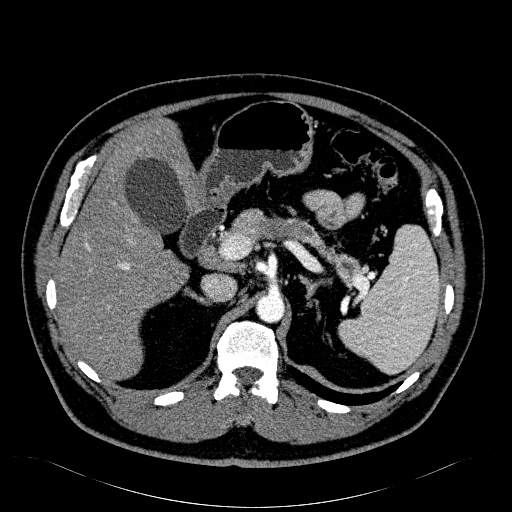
Picture 1: Contrast-enhanced CT, axial slice, soft-tissue window.
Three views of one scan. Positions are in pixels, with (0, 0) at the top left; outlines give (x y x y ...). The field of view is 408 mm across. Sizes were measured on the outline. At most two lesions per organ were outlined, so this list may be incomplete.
- Pancreatic body mass: 48 mm in long axis; outline (264 217 269 220 303 219 311 225 314 234 309 239 288 237 263 241 256 236 255 228)
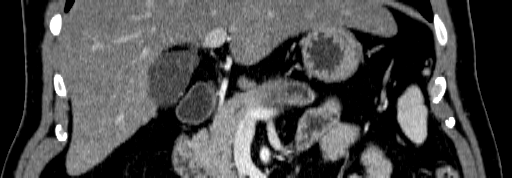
Picture 2: Coronal reformat of a contrast-enhanced CT, soft-tissue window.
| Finding | Details | Position |
|---|---|---|
| Outer part of the lymph node | 14 × 9 mm | outline (245 76 249 78 255 86 240 87 238 84 240 78) |
| Pancreatic body mass | 47 × 18 mm | outline (264 80 295 80 308 88 313 98 307 102 258 102 255 98 255 90) |
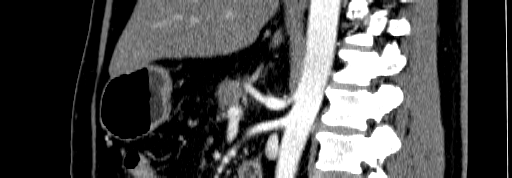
Picture 3: Contrast-enhanced CT, sagittal reformat, soft-tissue window.
- Pancreatic body mass: 22 mm in long axis; outline (223 80 237 80 244 88 242 97 238 102 223 102 220 99 218 86)
Over the whole scan the pancreatic body mass measures 48 × 19 mm across and 18 mm from top to bottom, about 11 mL.
Pathology of the pancreatic body mass: ductal adenocarcinoma of the pancreas.